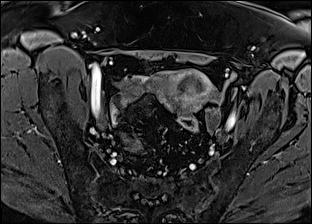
Picture 1: Oblique axial slice of a post-contrast fat-suppressed T1-weighted MRI.
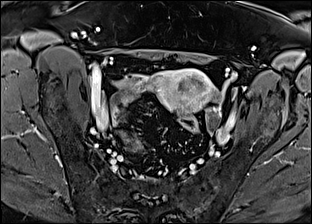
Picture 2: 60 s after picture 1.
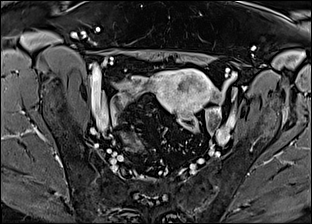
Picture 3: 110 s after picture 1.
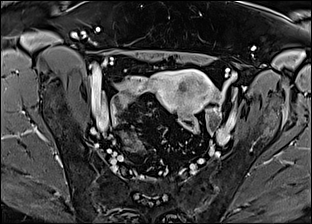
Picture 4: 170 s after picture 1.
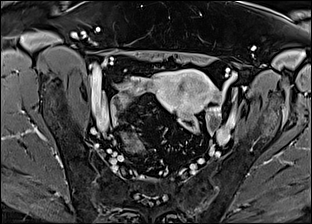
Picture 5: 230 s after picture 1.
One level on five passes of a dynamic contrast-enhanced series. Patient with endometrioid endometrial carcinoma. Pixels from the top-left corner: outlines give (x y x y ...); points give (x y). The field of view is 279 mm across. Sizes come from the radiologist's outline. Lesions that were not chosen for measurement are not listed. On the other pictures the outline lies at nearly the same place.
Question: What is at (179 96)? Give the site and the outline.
Answer: Tumor-bearing uterus; outline (185 69 199 70 215 87 212 99 206 106 191 112 176 112 160 103 154 87 158 74).